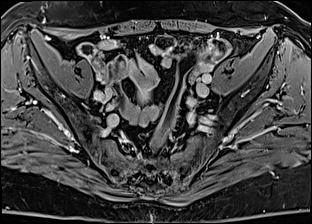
TECHNIQUE: Axial slice of a post-contrast fat-suppressed T1-weighted MRI.
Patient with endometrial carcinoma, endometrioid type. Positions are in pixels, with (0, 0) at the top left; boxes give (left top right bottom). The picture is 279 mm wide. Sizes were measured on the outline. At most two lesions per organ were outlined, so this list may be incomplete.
FINDINGS: Edge of the uterus: 14 × 12 mm; box (137 91 151 103).